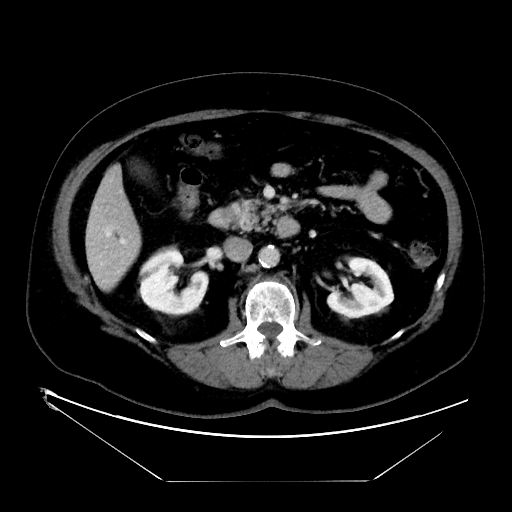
Picture 1: Axial slice of a contrast-enhanced CT, soft-tissue window (W 300, L 70).
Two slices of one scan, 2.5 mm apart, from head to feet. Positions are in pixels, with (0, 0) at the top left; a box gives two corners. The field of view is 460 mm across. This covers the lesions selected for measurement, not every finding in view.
[{"finding": "mass in the pancreas", "details": "1.7 × 1.6 cm", "box": "x1=221 y1=204 x2=237 y2=219"}]
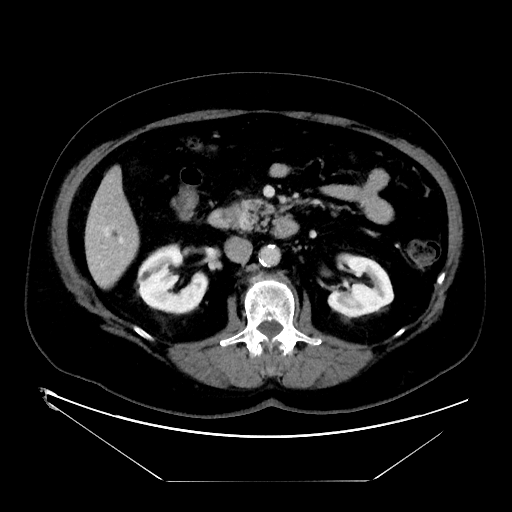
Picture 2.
[{"finding": "mass in the pancreas", "details": "2.1 × 1.6 cm", "box": "x1=220 y1=204 x2=242 y2=224"}]